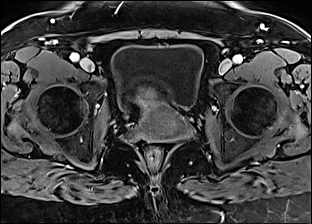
Fat-suppressed T1-weighted MRI, axial slice.
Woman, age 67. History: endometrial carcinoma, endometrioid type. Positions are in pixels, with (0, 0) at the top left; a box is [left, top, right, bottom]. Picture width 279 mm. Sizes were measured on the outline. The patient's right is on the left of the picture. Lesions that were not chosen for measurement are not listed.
Edge of the uterus: 2.1 × 1.6 cm; box [136, 85, 158, 101].